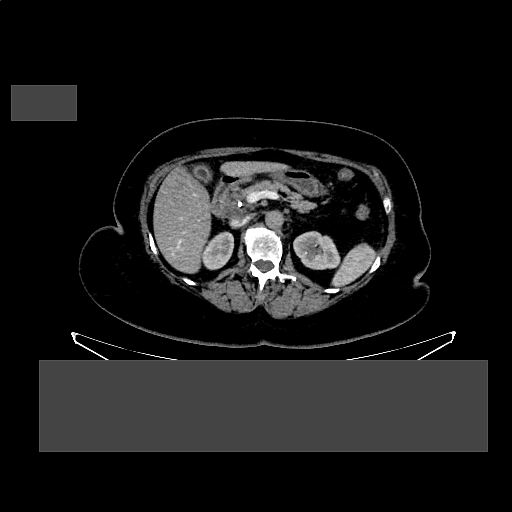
Picture 1: Contrast-enhanced CT, axial slice, soft-tissue window (W 300, L 70), mean of 3 thin slices.
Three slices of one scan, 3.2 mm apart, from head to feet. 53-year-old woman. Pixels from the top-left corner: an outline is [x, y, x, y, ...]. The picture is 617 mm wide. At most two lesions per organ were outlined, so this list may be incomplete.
[{"finding": "edge of the tumor in the head of the pancreas", "details": "1.9 × 1.3 cm", "outline": "[242, 190, 244, 191, 245, 195, 243, 199, 236, 200, 230, 198, 230, 194, 233, 191]"}]
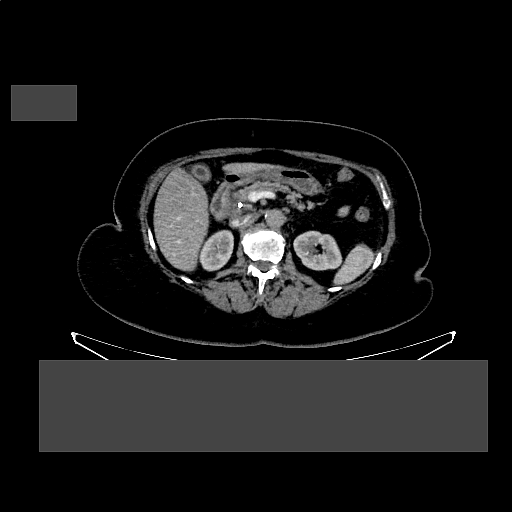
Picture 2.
[{"finding": "tumor in the head of the pancreas", "details": "3.5 × 1.8 cm, mean 50 HU", "outline": "[239, 190, 245, 191, 245, 198, 237, 202, 233, 212, 224, 211, 224, 201, 229, 193]"}]
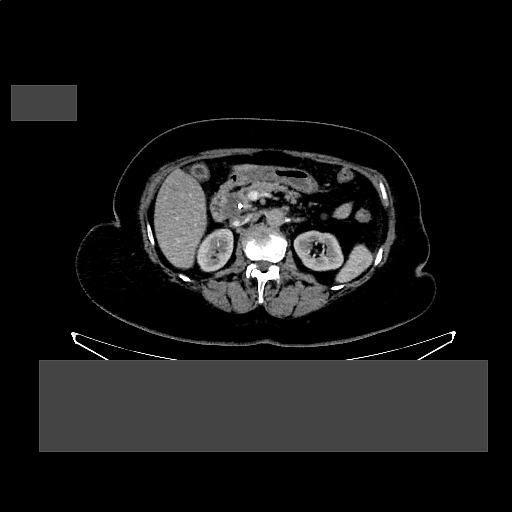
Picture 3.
[{"finding": "tumor in the head of the pancreas", "details": "3.3 cm in long axis, averaging 45 HU", "outline": "[238, 192, 241, 194, 241, 200, 237, 204, 234, 214, 227, 216, 223, 214, 222, 209, 224, 198, 229, 193]"}]
The tumor in the head of the pancreas proved to be ductal adenocarcinoma of the pancreas.